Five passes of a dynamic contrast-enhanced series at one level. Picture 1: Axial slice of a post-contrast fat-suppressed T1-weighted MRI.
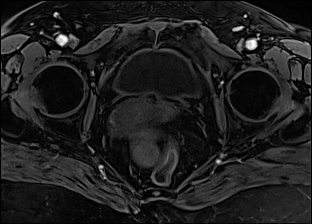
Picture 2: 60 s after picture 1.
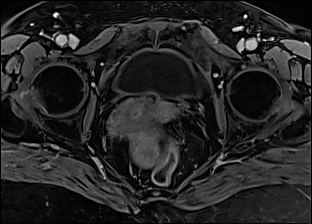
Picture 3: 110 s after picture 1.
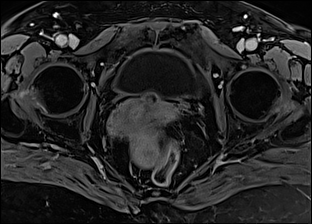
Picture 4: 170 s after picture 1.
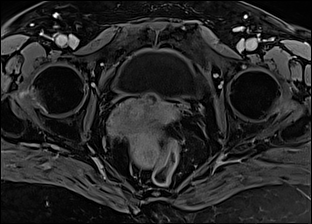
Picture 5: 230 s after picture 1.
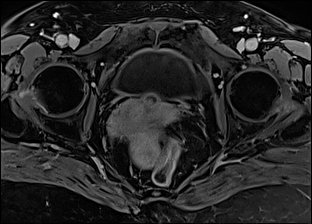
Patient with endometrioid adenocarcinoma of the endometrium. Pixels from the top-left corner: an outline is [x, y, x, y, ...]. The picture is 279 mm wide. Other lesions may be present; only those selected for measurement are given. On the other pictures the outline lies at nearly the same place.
FINDINGS: Tumor-bearing uterus: 7.0 cm in long axis; outline [127, 99, 141, 99, 148, 105, 173, 103, 177, 105, 181, 115, 179, 120, 163, 128, 159, 136, 159, 159, 148, 169, 135, 165, 130, 156, 127, 141, 113, 139, 105, 131, 106, 121, 113, 107].
Signal of the tumor-bearing uterus, relative to picture 1: 1.6× on picture 2, 1.8× on picture 3, 1.8× on picture 4 and 1.8× on picture 5.